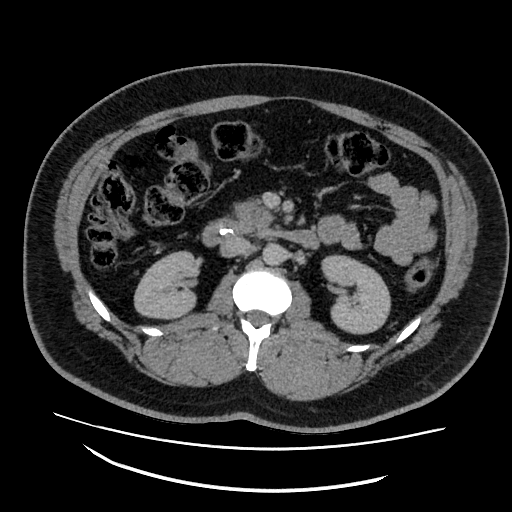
Picture 1: Axial slice of a CT, soft-tissue window (W 350, L 50).
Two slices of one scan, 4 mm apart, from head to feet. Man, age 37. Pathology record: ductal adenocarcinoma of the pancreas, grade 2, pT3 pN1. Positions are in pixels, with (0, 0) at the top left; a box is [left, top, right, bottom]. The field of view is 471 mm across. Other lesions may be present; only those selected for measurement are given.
A tumor in the head of the pancreas is seen (2.4 × 1.7 cm, averaging 40 HU); box [240, 201, 265, 220].
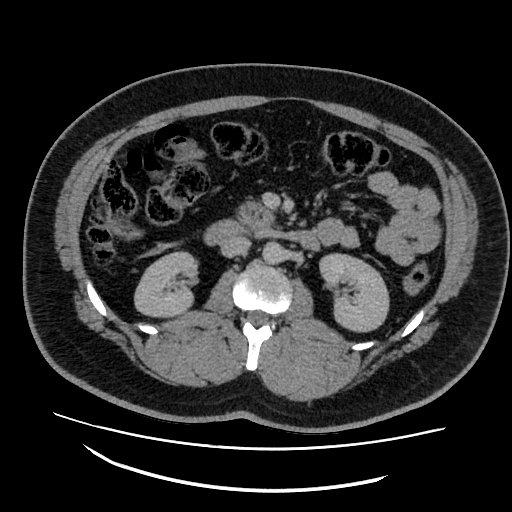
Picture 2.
A tumor in the head of the pancreas is seen (2.3 cm in long axis, averaging 30 HU); box [243, 202, 266, 219].